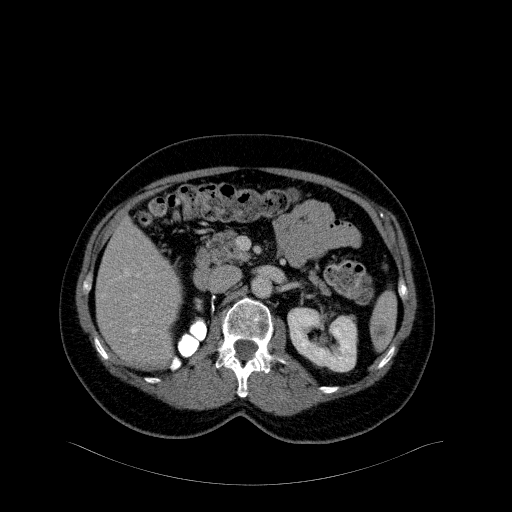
Picture 1: CT, axial slice, soft-tissue window (W 400, L 90).
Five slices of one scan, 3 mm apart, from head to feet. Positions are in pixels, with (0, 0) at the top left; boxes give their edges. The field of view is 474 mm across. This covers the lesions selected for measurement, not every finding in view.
Measured lesion: The picture shows a lesion in the spleen, 15 × 13 mm, averaging 60 HU; box (left=374, top=323, right=387, bottom=337).
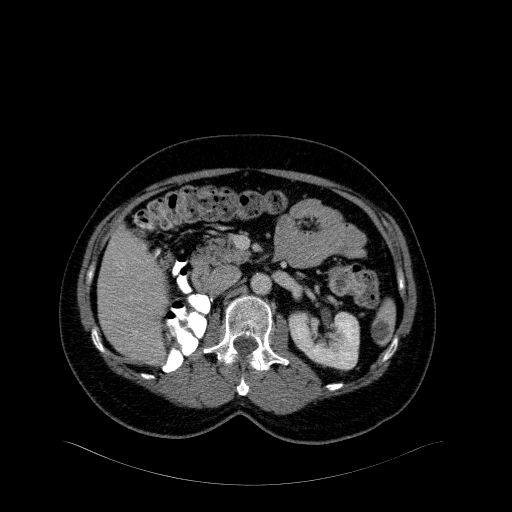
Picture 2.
The picture shows a lesion in the spleen, 23 mm in long axis, mean 30 HU; box (left=371, top=319, right=391, bottom=342).
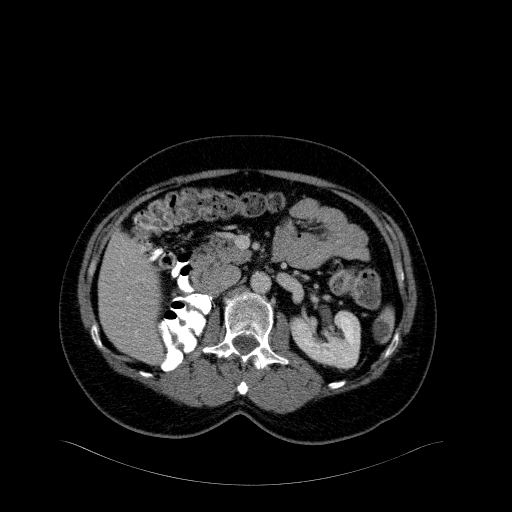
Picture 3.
Lesion in the spleen: 20 mm in long axis, mean 20 HU; box (left=372, top=319, right=390, bottom=340).
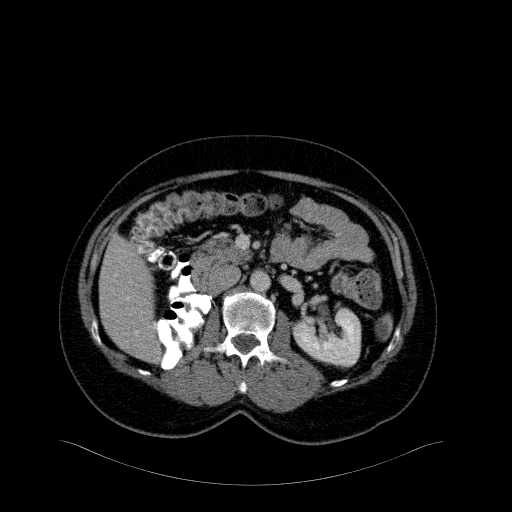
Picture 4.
The picture shows a lesion in the spleen, 18 mm in long axis, mean 15 HU; box (left=374, top=320, right=389, bottom=338).
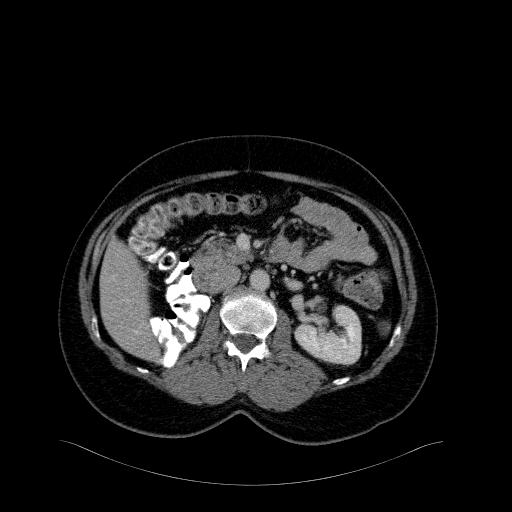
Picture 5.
The outer part of the lesion in the spleen is seen (13 mm in long axis); box (left=377, top=322, right=387, bottom=335).